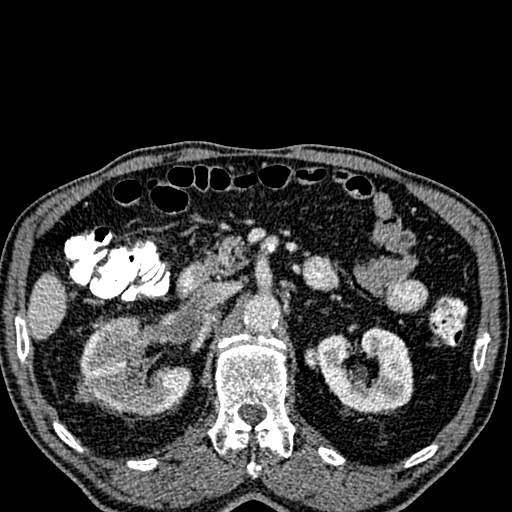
Picture 1: Axial slice of a venous-phase CT, soft-tissue window.
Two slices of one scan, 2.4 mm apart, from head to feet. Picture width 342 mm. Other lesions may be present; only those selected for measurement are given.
- Outlined region in the right kidney: 96 × 63 mm
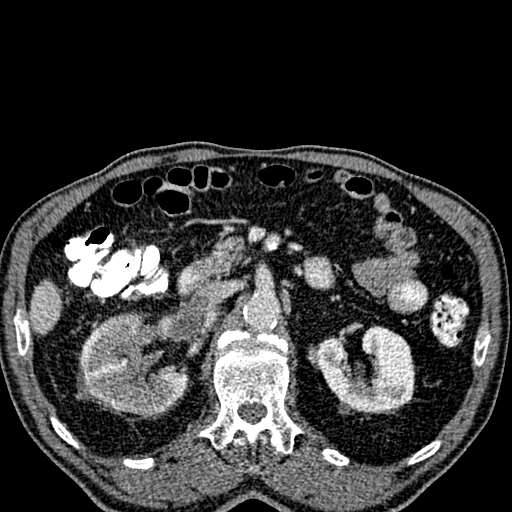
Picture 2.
- Outlined region in the right kidney: 98 × 70 mm
Tissue diagnosis of the tumor in the right kidney: clear cell renal cell carcinoma.